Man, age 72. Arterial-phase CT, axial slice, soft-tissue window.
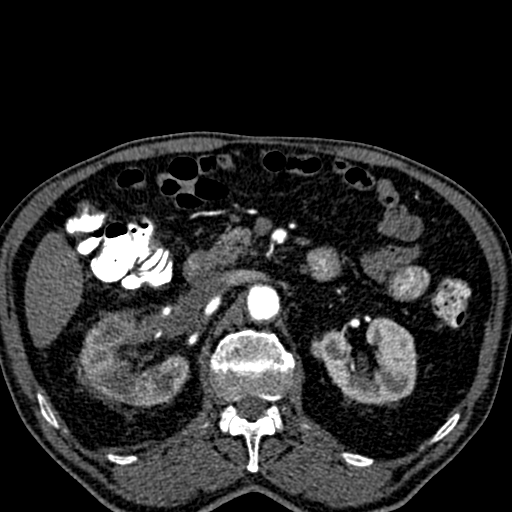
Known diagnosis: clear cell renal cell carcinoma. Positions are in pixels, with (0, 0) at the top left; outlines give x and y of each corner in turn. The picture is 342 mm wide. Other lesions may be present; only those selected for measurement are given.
- Outlined region in the right kidney: 90 × 41 mm; <outline>190 292 199 294 199 308 186 331 176 335 129 341 120 345 117 363 126 366 135 383 133 391 114 393 100 386 98 378 103 367 89 359 89 352 95 338 111 317 122 315 134 322 141 322 148 317 167 317 184 295</outline>